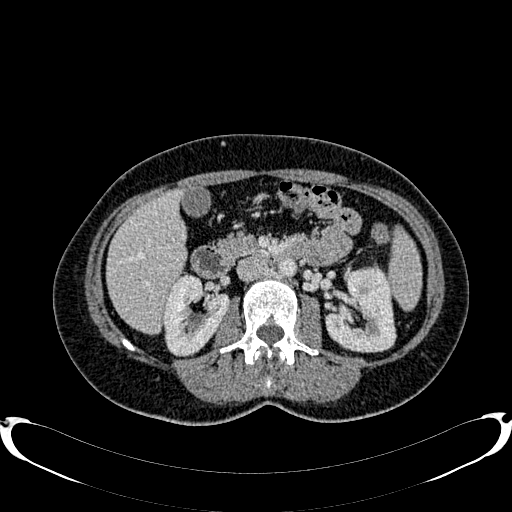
Picture 1: Axial slice of a contrast-enhanced CT (venous phase), soft-tissue window (W 350, L 50).
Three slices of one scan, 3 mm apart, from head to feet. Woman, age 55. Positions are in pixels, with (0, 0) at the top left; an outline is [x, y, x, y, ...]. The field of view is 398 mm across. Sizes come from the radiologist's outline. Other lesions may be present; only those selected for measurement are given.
- Outer part of the mass in the left kidney: 1.5 cm in long axis; outline [366, 271, 373, 271, 375, 275, 373, 283, 368, 287, 362, 286, 361, 279, 363, 273]
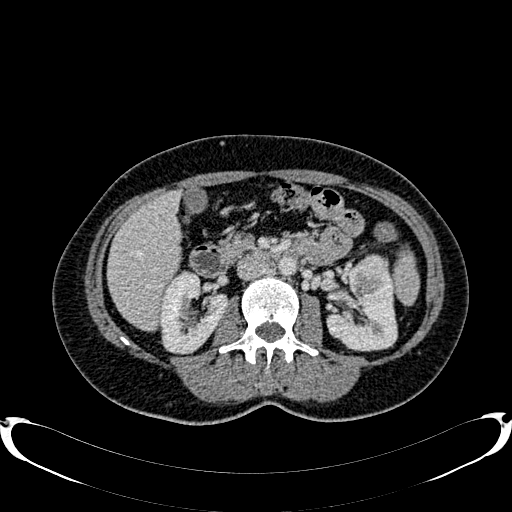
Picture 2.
- Outer part of the mass in the left kidney: 3.1 × 2.2 cm; outline [370, 255, 381, 256, 386, 260, 387, 265, 387, 269, 383, 278, 375, 287, 369, 290, 362, 290, 358, 289, 354, 281, 354, 272, 357, 265, 363, 258]
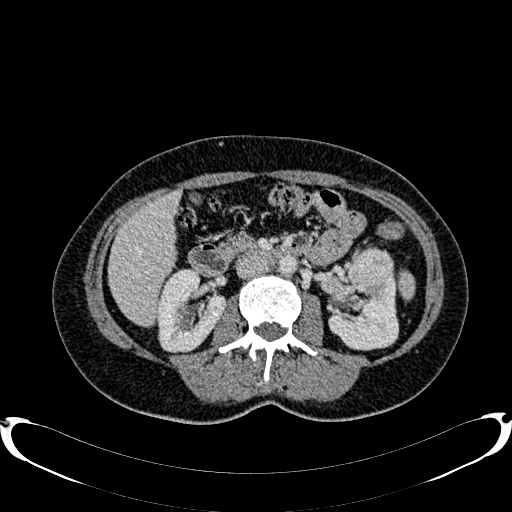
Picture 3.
- Mass in the left kidney: 3.8 × 2.9 cm, averaging 115 HU; outline [372, 248, 379, 249, 387, 253, 391, 258, 392, 271, 390, 275, 369, 293, 366, 294, 360, 292, 349, 278, 352, 264, 365, 250]
Tissue diagnosis of the mass in the left kidney: clear cell renal cell carcinoma.